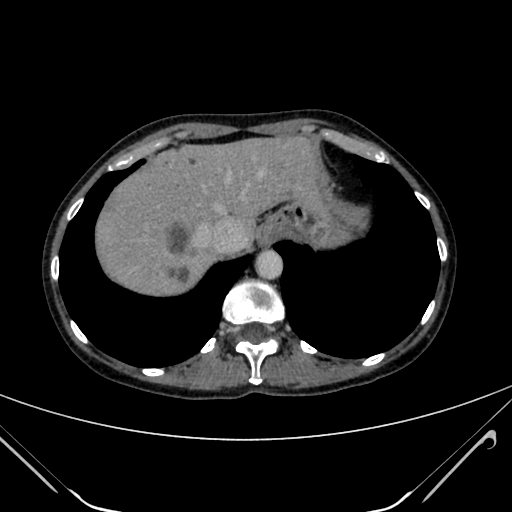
Picture 1: Axial slice of a contrast-enhanced CT, soft-tissue window.
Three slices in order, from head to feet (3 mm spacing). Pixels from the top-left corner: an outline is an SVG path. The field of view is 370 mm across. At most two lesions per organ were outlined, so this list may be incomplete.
FINDINGS:
1. Hepatic lesion: 19 × 16 mm; outline M173 263L184 264L189 270V280L183 284L178 285L171 283L165 277V270L167 266Z.
2. A mass in the liver is seen (27 × 23 mm); outline M179 218L185 220L189 224L193 230L194 239L192 246L188 251L180 254H173L170 253L164 247L163 243V233L165 224L172 219Z.
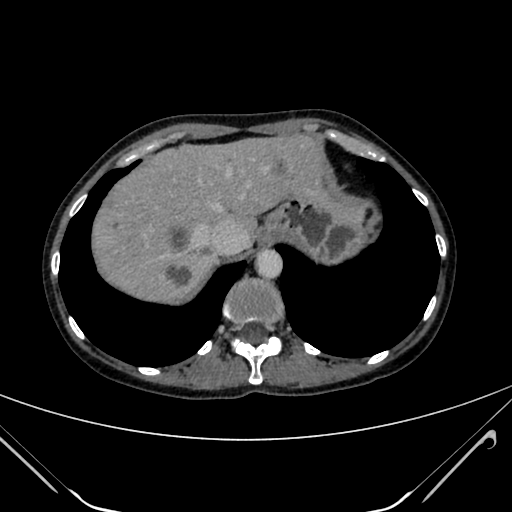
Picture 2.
FINDINGS:
1. The picture shows a hepatic lesion, 21 × 18 mm; outline M178 262L189 266L191 272L189 283L178 286L169 282L164 273L166 265Z.
2. Mass in the liver: 24 × 22 mm; outline M171 221H179L187 225L192 233V240L190 245L186 250L180 252H172L168 251L164 243L165 228Z.
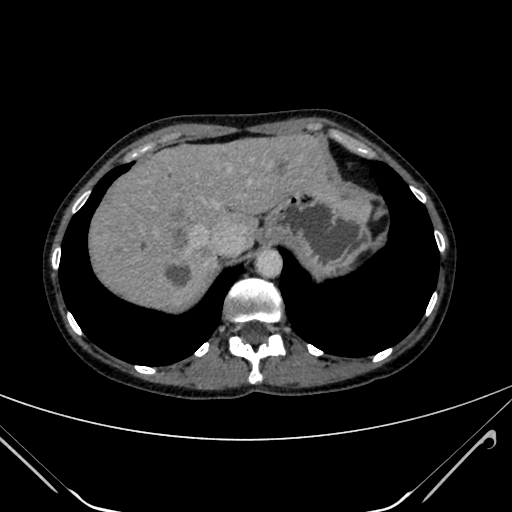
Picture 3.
FINDINGS:
1. Hepatic lesion: 24 × 20 mm; outline M172 260H183L187 261L190 265L193 274L191 283L185 286H175L171 284L163 275L162 271L164 263Z.
2. A mass in the liver is seen (18 × 18 mm); outline M178 224L187 227L189 238L185 246L172 247L167 244L166 231L169 226Z.